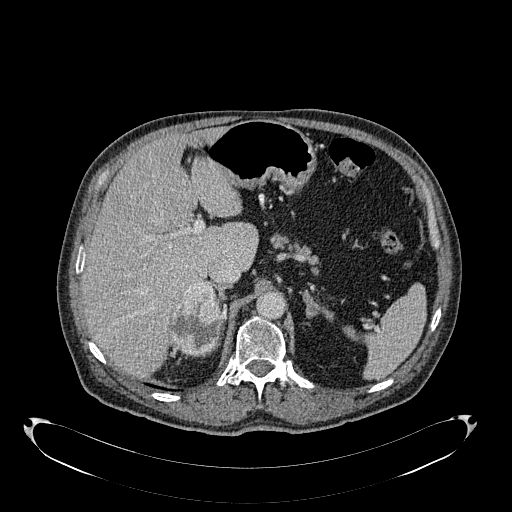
TECHNIQUE: Axial slice of a contrast-enhanced CT (venous phase), soft-tissue window (W 400, L 40).
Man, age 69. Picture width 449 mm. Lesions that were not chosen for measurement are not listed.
FINDINGS: A right renal mass is seen (68 × 47 mm, averaging 80 HU).
IMPRESSION: Tissue diagnosis of the right renal mass: clear cell renal cell carcinoma.